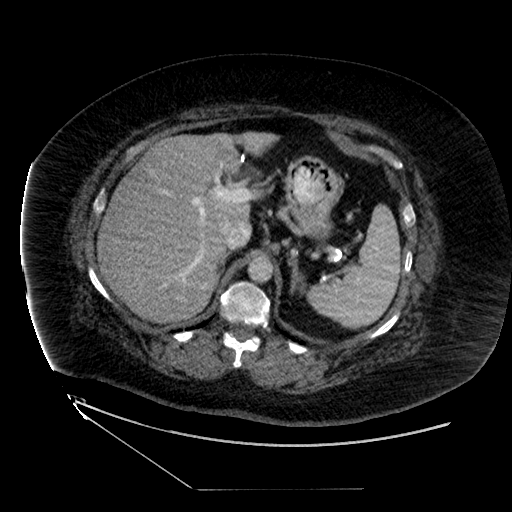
Picture 1: Axial slice of a contrast-enhanced CT, soft-tissue window (W 400, L 90).
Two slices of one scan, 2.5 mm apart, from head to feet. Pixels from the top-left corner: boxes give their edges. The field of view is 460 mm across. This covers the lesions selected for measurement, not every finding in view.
- Right adrenal lesion: 1.4 × 0.9 cm, averaging 20 HU; box (left=214, top=261, right=224, bottom=275)
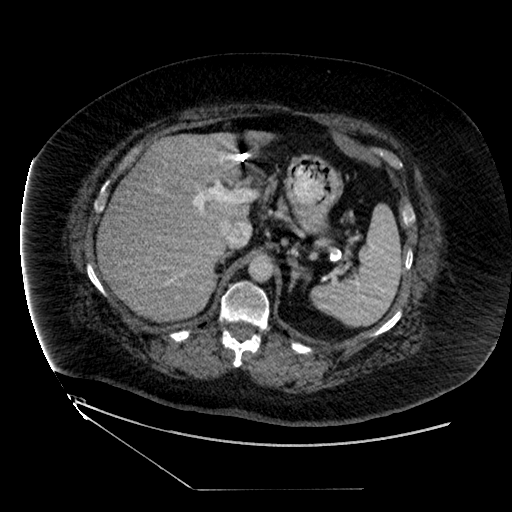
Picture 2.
- Right adrenal lesion: 1.7 × 1.2 cm, mean −35 HU; box (left=212, top=260, right=224, bottom=277)